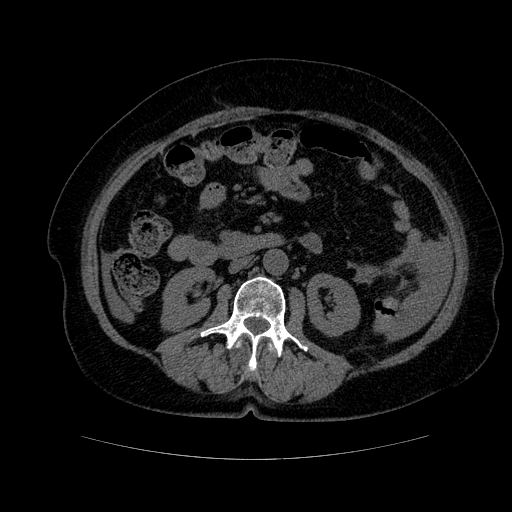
Axial slice of a CT without IV contrast, soft-tissue window.
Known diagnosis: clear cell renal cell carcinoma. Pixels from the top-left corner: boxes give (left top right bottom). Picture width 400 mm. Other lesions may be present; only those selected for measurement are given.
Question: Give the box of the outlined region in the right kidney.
Answer: Box (159 313 179 330).